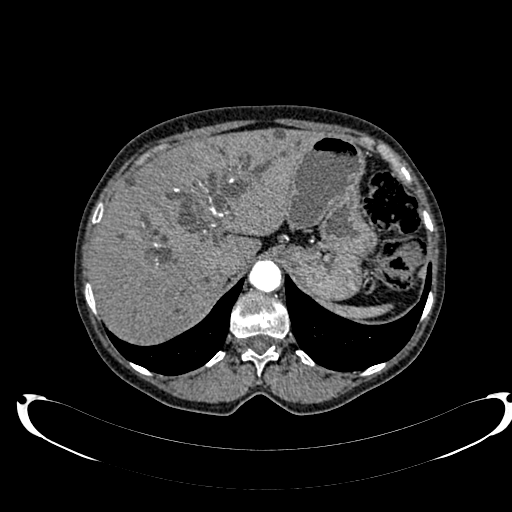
Picture 1: Contrast-enhanced CT, axial slice, soft-tissue window.
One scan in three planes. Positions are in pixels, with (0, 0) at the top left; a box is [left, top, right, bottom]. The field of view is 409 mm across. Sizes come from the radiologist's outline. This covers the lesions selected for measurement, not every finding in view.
[{"finding": "hepatic lesion", "details": "1.3 × 1.1 cm", "box": "[271, 127, 286, 140]"}]
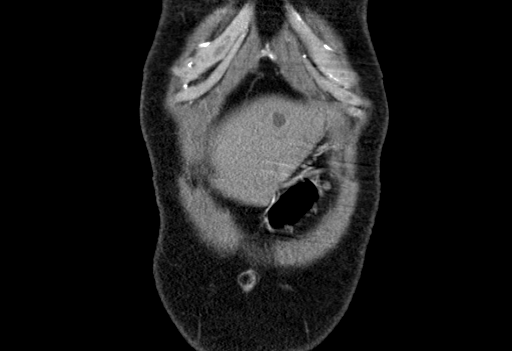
Picture 2: Coronal reformat of a contrast-enhanced CT, soft-tissue window (W 350, L 50).
[{"finding": "hepatic lesion", "details": "1.4 × 1.3 cm", "box": "[271, 112, 286, 126]"}]
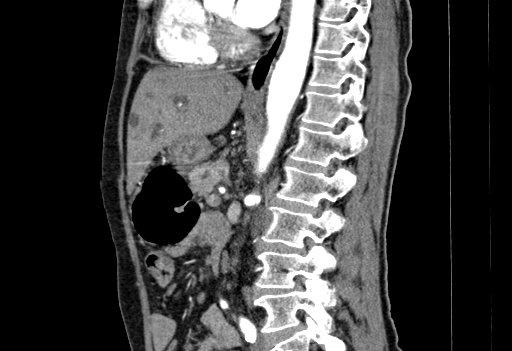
Picture 3: Sagittal reformat of a contrast-enhanced CT, soft-tissue window.
[{"finding": "hepatic lesion", "details": "1.4 × 1.2 cm", "box": "[127, 112, 141, 126]"}]
In three dimensions the hepatic lesion is 1.3 × 1.1 × 1.2 cm (long axis, short axis, height), with a volume near 1.0 mL.